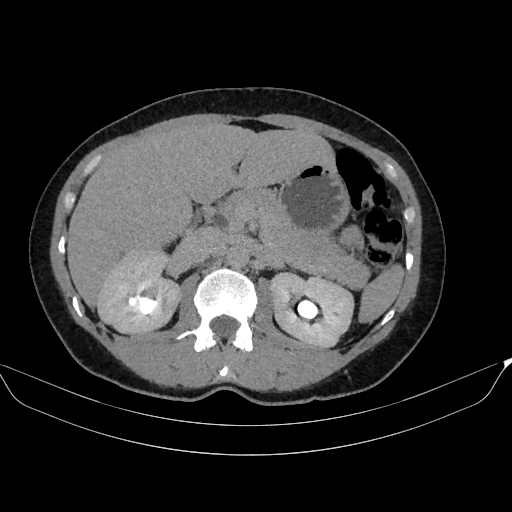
Picture 1: Contrast-enhanced CT (delayed phase), axial slice, soft-tissue window (W 350, L 50).
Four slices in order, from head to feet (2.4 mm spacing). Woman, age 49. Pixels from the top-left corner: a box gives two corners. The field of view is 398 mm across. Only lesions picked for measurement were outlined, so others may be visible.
- Edge of the tumor in the right kidney: 2.7 × 1.7 cm; box x1=125 y1=233 x2=159 y2=254
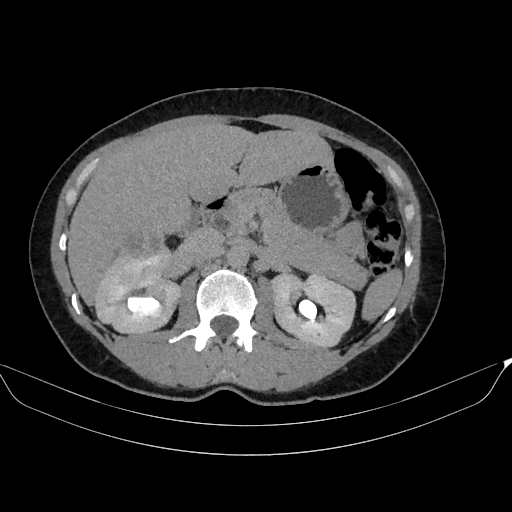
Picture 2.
- Outer part of the tumor in the right kidney: 3.7 × 2.7 cm; box x1=118 y1=224 x2=165 y2=258
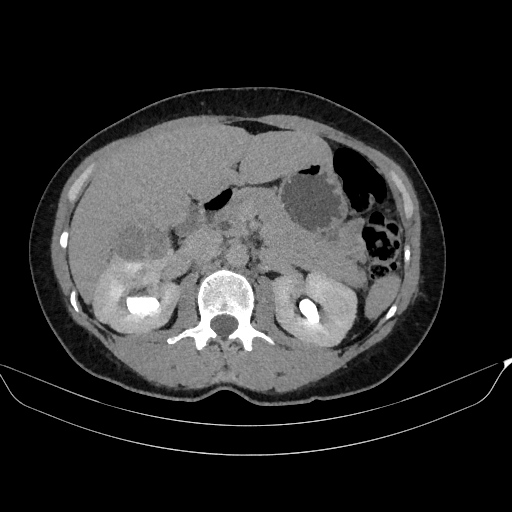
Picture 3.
- Outer part of the tumor in the right kidney: 4.7 cm in long axis; box x1=111 y1=216 x2=170 y2=261
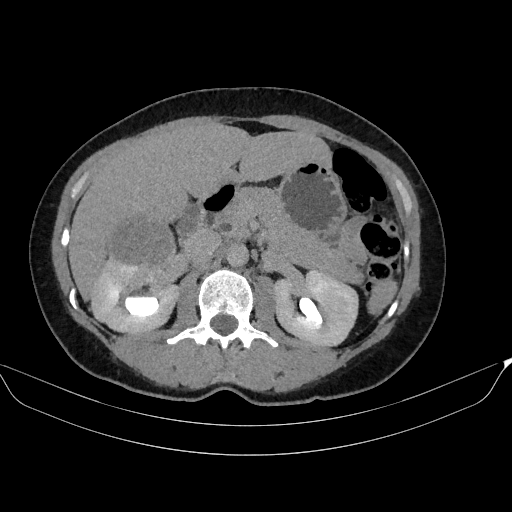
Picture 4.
- Tumor in the right kidney: 5.4 × 4.4 cm, averaging 45 HU; box x1=107 y1=213 x2=174 y2=269
The tumor in the right kidney proved to be clear cell RCC.